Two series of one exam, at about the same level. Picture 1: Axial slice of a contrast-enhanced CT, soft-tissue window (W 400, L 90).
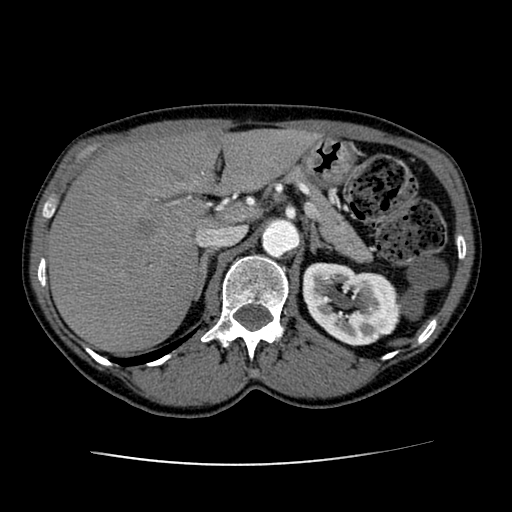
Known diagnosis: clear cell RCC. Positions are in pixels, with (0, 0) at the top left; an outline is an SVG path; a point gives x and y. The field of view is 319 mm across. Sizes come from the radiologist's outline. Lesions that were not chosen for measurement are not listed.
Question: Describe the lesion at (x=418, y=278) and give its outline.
Answer: Left renal mass, 43 mm in long axis, about 30 HU; outline M420 256H435L447 266V282L443 287L425 292L423 310L417 320H411L400 309V299L410 285L407 269Z.
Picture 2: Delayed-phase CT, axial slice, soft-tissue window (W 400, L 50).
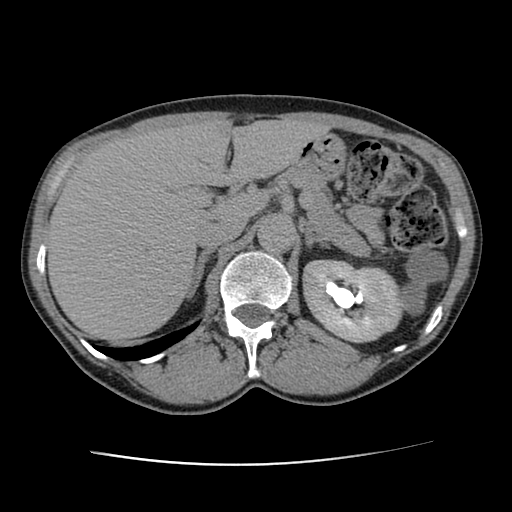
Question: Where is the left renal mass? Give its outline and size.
Answer: Outline M421 249L439 252L447 261L446 277L427 284L423 310L417 315L404 311L398 299L400 288L411 280L406 272L407 259Z, 43 mm in long axis, mean 30 HU.
The left renal mass measures 30 HU on picture 1 and 30 HU on picture 2 (delayed phase).